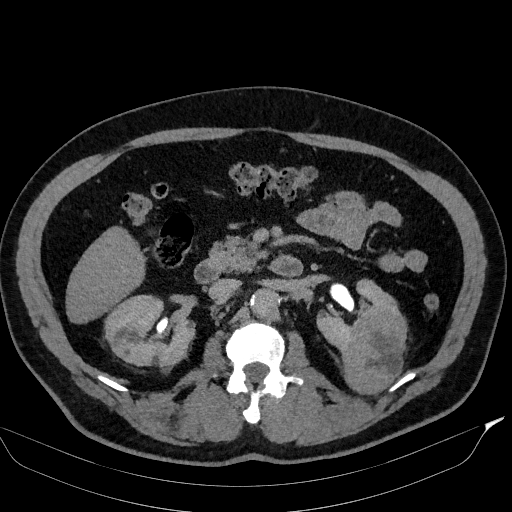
Axial slice of a delayed-phase CT, soft-tissue window.
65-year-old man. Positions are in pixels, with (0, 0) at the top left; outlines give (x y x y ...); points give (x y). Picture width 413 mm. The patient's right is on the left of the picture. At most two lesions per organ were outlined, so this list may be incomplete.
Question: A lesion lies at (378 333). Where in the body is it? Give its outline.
Answer: Mass in the left kidney, 76 mm in long axis; outline (378 303 387 303 396 306 405 322 401 366 395 378 380 392 357 392 346 380 343 370 343 333 367 309).
Pathology of the mass in the left kidney: clear cell renal cell carcinoma.